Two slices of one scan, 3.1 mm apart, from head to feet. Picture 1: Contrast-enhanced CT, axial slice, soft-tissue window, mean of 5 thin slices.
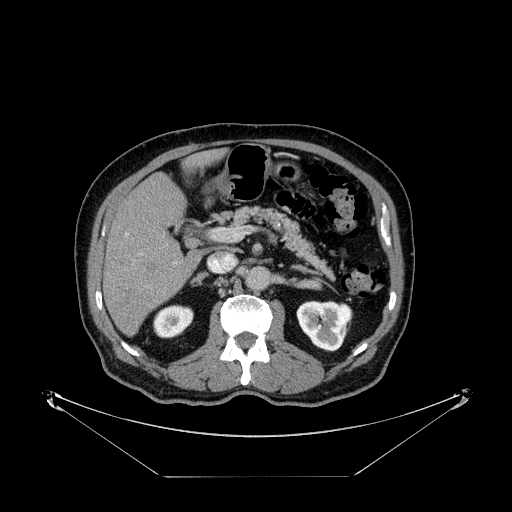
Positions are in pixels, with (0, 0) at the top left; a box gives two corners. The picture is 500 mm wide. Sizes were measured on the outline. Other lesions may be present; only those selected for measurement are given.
Measured lesion:
- Portal lymph node: 9 mm in short axis; box x1=184 y1=238 x2=202 y2=247
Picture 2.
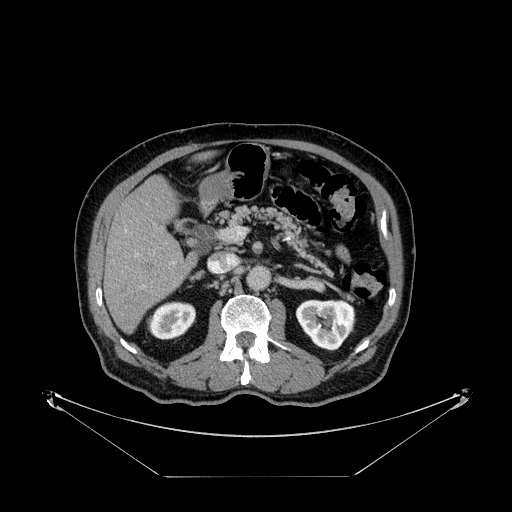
- Portal lymph node: 11 × 9 mm; box x1=186 y1=237 x2=196 y2=245